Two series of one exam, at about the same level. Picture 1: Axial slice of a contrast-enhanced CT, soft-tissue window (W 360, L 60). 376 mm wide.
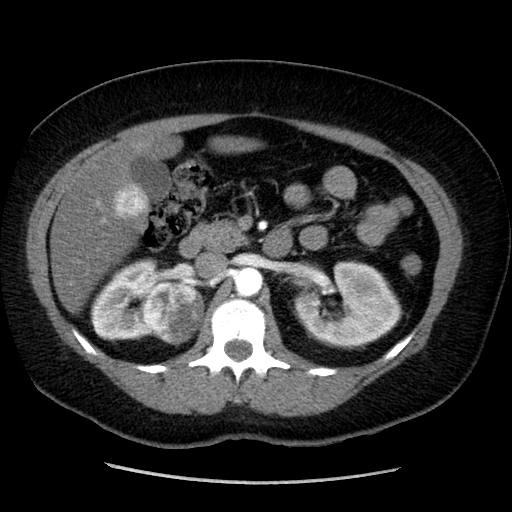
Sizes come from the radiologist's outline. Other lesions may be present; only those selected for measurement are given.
FINDINGS:
1. A lesion in the liver is seen (27 × 26 mm, about 135 HU).
2. Mass in the right kidney: 47 mm in long axis, about 95 HU.
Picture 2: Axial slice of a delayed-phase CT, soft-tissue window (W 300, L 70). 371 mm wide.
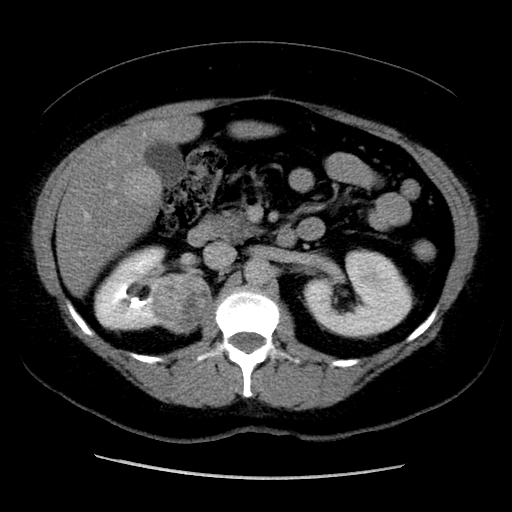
FINDINGS:
1. The picture shows a lesion in the liver, 28 × 27 mm, averaging 85 HU.
2. Mass in the right kidney: 47 × 45 mm, about 80 HU.
The mass in the right kidney measures 95 HU on picture 1 and 80 HU on picture 2 (delayed phase).